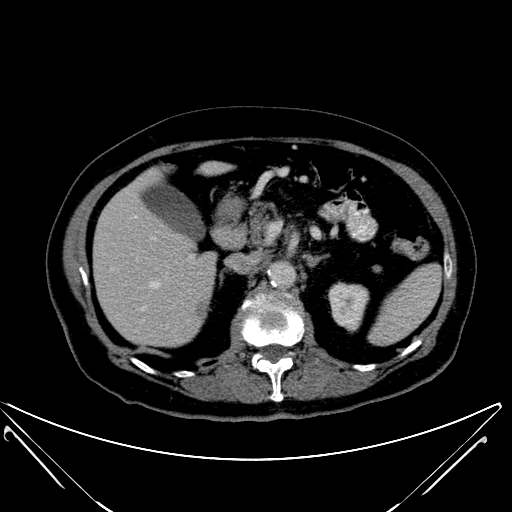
Picture 1: Contrast-enhanced CT, axial slice, soft-tissue window (W 300, L 70), mean of 3 thin slices.
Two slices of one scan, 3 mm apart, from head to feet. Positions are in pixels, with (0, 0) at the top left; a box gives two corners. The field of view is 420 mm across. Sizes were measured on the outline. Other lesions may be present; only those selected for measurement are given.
FINDINGS: Hepatic lesion: 17 mm in long axis; box x1=194 y1=298 x2=209 y2=316.
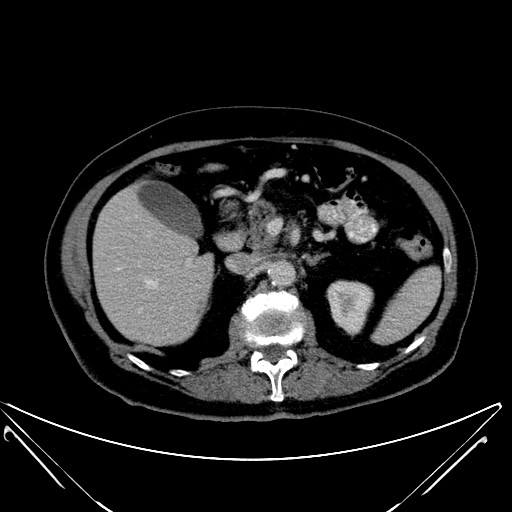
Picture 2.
FINDINGS: A hepatic lesion is seen (15 × 7 mm); box x1=196 y1=300 x2=206 y2=316.